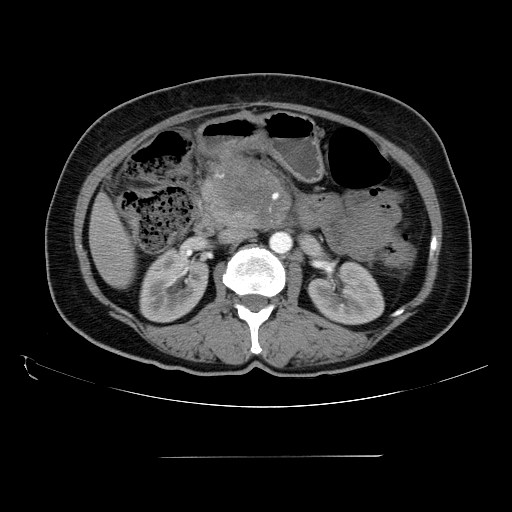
Picture 1: Contrast-enhanced CT, axial slice, soft-tissue window (W 350, L 50).
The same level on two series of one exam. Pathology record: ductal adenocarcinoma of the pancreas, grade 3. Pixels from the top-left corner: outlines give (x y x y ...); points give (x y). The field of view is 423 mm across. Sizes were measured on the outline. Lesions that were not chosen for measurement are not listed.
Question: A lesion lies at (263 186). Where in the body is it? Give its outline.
Answer: Mass in the head of the pancreas, 7.5 cm in long axis, about 55 HU; outline (231 152 258 163 283 185 289 194 291 204 281 223 257 228 226 226 216 222 211 202 211 184 221 154).
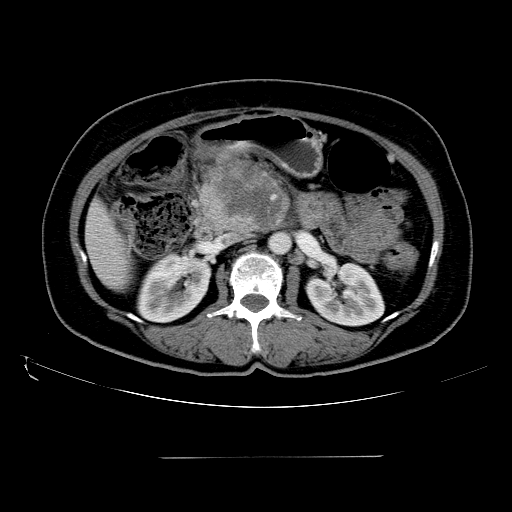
Picture 2: Contrast-enhanced CT, axial slice, soft-tissue window (W 300, L 70), mean of 3 thin slices.
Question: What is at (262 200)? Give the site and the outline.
Answer: Mass in the head of the pancreas, 7.7 cm in long axis, averaging 70 HU; outline (218 154 228 154 255 164 279 185 289 203 276 228 266 231 219 232 208 228 200 206 200 189 208 179 208 173).
The mass in the head of the pancreas measures 55 HU on picture 1 and 70 HU on picture 2.